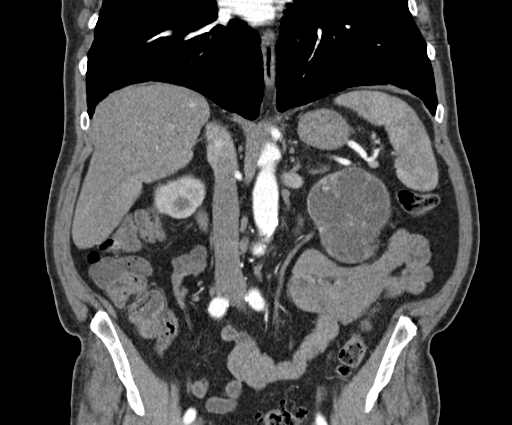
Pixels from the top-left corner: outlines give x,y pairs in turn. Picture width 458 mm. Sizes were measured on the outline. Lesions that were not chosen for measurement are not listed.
- Left renal mass: 86 × 73 mm; outline (350,167,363,169,381,180,390,203,390,214,378,234,379,242,376,250,365,260,358,262,337,260,325,251,308,208,309,191,318,180)
Pathology of the left renal mass: clear cell renal cell carcinoma.
Arterial-phase CT, coronal reformat, soft-tissue window (W 400, L 40).